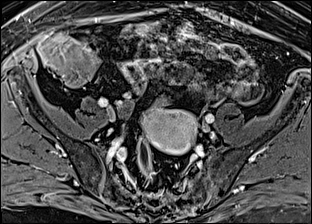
Picture 1: Axial slice of a post-contrast fat-suppressed T1-weighted MRI.
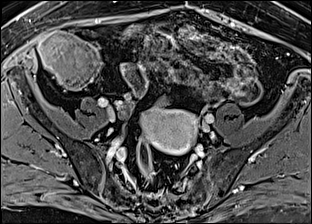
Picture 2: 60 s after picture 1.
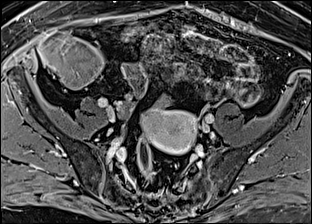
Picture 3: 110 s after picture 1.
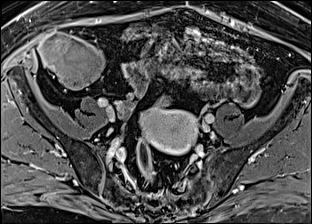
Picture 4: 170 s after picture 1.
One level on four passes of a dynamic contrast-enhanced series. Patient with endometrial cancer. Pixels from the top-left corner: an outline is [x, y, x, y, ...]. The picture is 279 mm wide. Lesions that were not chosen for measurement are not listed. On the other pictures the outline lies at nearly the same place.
FINDINGS: The uterus with the tumor inside it is seen (52 × 39 mm); outline [153, 108, 168, 111, 181, 110, 189, 113, 194, 118, 196, 126, 196, 135, 191, 147, 180, 153, 158, 147, 148, 139, 141, 124, 142, 116].